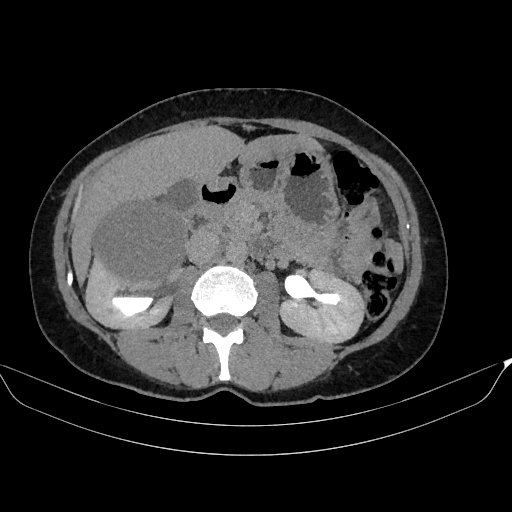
Picture 1: Axial slice of a delayed-phase CT, soft-tissue window (W 350, L 50).
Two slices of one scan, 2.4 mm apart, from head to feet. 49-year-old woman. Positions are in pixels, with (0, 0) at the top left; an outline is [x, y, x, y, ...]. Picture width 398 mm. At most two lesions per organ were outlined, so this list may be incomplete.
[{"finding": "right renal mass", "details": "74 × 69 mm, mean 40 HU", "outline": "[135, 198, 146, 199, 174, 210, 183, 221, 187, 237, 186, 250, 174, 272, 156, 285, 138, 287, 121, 282, 102, 267, 95, 254, 92, 238, 97, 221, 117, 203]"}]
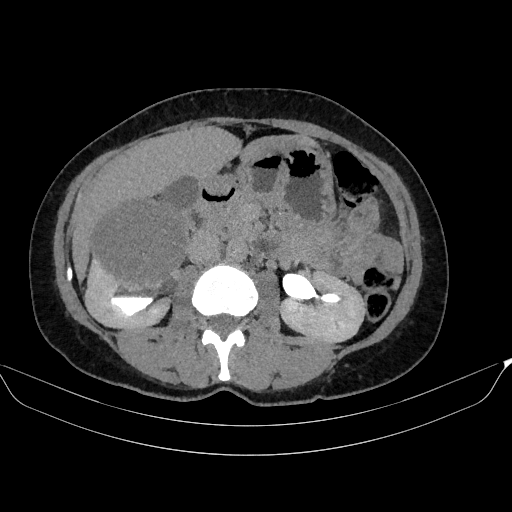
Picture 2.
[{"finding": "right renal mass", "details": "77 × 72 mm, averaging 40 HU", "outline": "[134, 197, 149, 198, 172, 207, 180, 214, 188, 232, 187, 250, 177, 268, 158, 285, 146, 288, 126, 286, 111, 278, 100, 267, 91, 245, 93, 227, 102, 212, 114, 203]"}]
Pathology of the right renal mass: clear cell renal cell carcinoma.